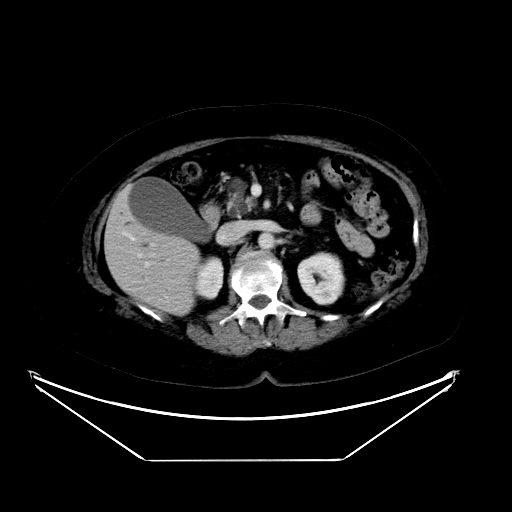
Picture 1: Axial slice of a contrast-enhanced CT, soft-tissue window (W 300, L 70).
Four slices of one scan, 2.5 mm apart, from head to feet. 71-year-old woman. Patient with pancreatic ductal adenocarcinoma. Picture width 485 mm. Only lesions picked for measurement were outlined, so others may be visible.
Pancreatic head mass: 37 × 18 mm, averaging 15 HU.
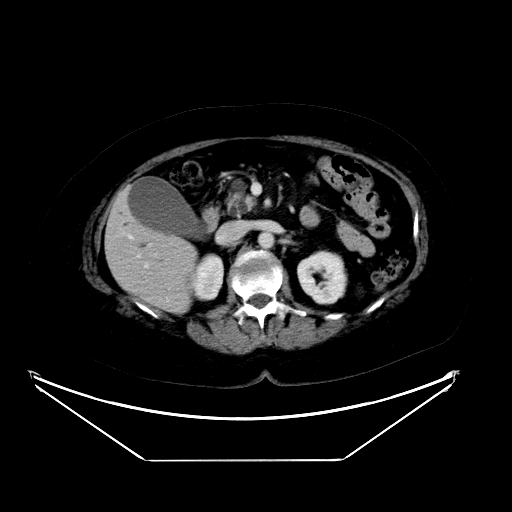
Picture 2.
The picture shows a pancreatic head mass, 35 × 13 mm, about 20 HU.
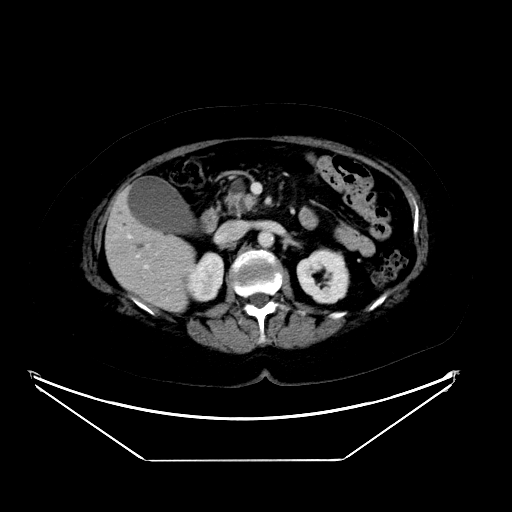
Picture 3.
The picture shows a pancreatic head mass, 33 × 15 mm, averaging 35 HU.
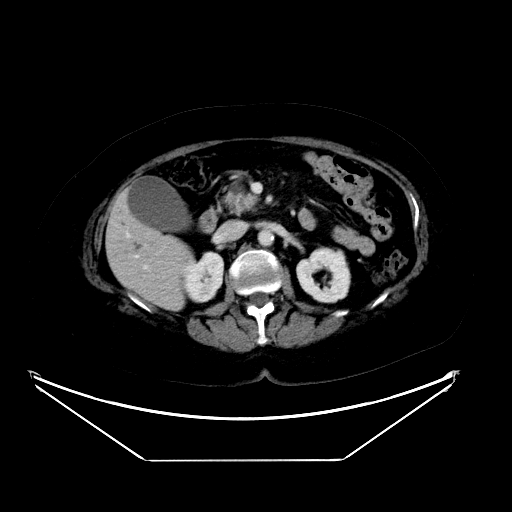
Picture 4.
The picture shows a pancreatic head mass, 33 × 16 mm, about 40 HU.